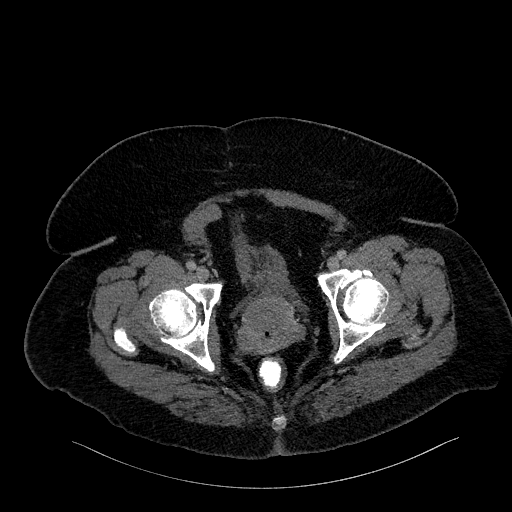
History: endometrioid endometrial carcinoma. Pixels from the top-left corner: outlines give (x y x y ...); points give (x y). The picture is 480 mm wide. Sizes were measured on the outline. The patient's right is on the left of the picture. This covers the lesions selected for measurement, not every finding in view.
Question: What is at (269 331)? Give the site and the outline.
Answer: Uterus, 6.6 cm in long axis; outline (265 297 278 297 287 301 291 307 293 319 304 328 304 336 269 353 253 354 239 351 237 337 246 308).
Axial slice of a CT, soft-tissue window.